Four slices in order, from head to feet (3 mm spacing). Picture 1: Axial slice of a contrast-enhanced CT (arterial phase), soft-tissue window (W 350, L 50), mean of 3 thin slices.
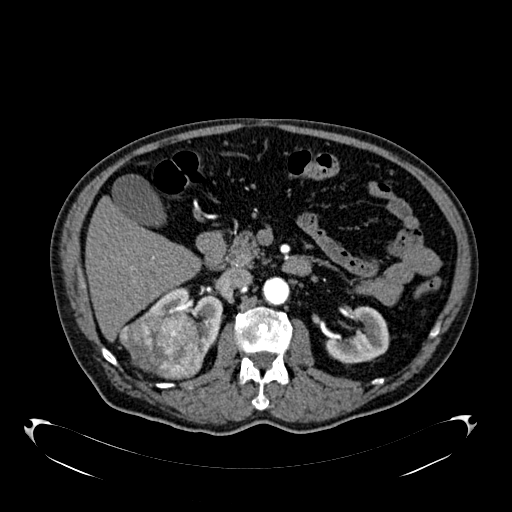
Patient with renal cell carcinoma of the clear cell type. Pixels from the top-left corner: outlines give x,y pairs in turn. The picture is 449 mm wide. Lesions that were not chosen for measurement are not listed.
- Mass in the right kidney: 77 × 59 mm, averaging 70 HU; outline (180,313,194,321,201,364,195,374,187,377,164,378,136,367,120,340,124,326,146,316)
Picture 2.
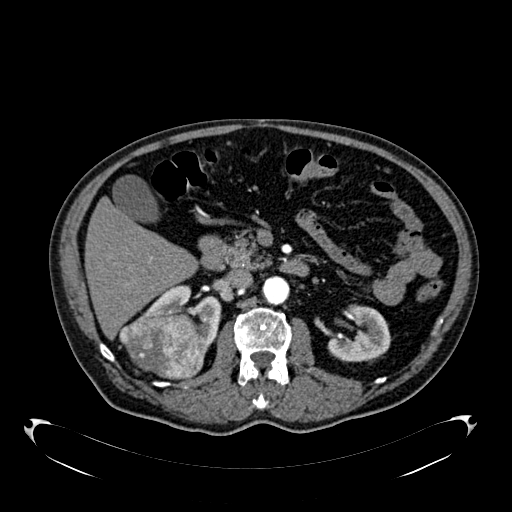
- Mass in the right kidney: 78 × 59 mm, averaging 70 HU; outline (185,315,194,323,202,353,201,366,195,374,182,378,166,378,141,369,133,363,120,340,121,328,143,317)
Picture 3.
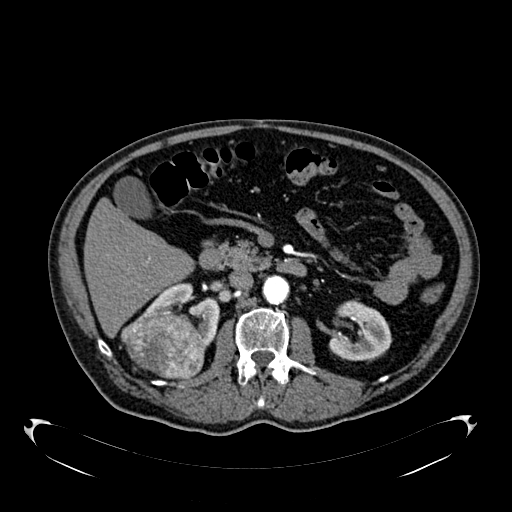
- Mass in the right kidney: 77 × 57 mm, about 70 HU; outline (171,313,185,316,194,325,202,343,203,360,200,370,188,378,171,378,140,367,126,349,121,334,123,329,135,319,149,314)
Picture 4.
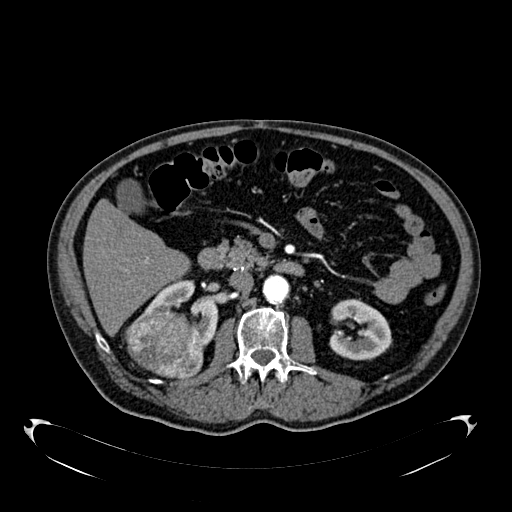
- Mass in the right kidney: 74 × 56 mm, averaging 70 HU; outline (153,312,170,312,182,316,199,339,202,362,199,370,190,376,176,378,162,376,143,368,128,352,125,338,127,326,138,317)